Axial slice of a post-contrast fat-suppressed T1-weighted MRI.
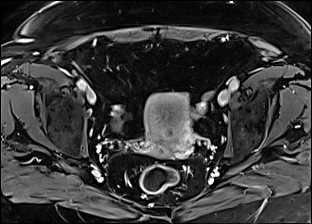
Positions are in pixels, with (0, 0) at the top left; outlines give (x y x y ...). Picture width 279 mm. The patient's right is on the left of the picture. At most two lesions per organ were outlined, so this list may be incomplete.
Tumor in the uterus: 34 × 27 mm; outline (157 101 171 101 180 104 183 109 182 115 174 127 173 134 171 136 167 137 164 136 165 129 155 119 153 110 155 103).
Tissue diagnosis of the tumor in the uterus: endometrioid endometrial carcinoma.